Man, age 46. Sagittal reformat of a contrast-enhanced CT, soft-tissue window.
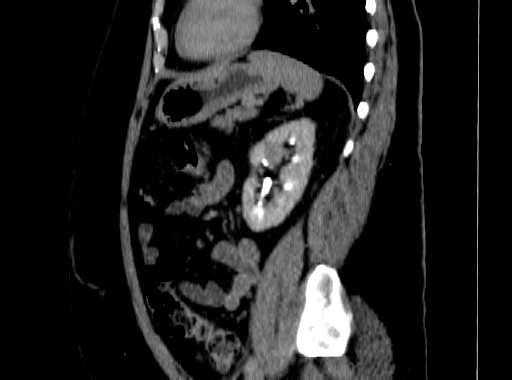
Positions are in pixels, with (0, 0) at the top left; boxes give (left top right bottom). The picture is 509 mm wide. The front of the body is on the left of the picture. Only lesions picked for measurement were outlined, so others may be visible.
FINDINGS: A mass in the left kidney is seen (2.7 × 2.1 cm); box (263 139 284 165).
IMPRESSION: The mass in the left kidney proved to be clear cell renal cell carcinoma.